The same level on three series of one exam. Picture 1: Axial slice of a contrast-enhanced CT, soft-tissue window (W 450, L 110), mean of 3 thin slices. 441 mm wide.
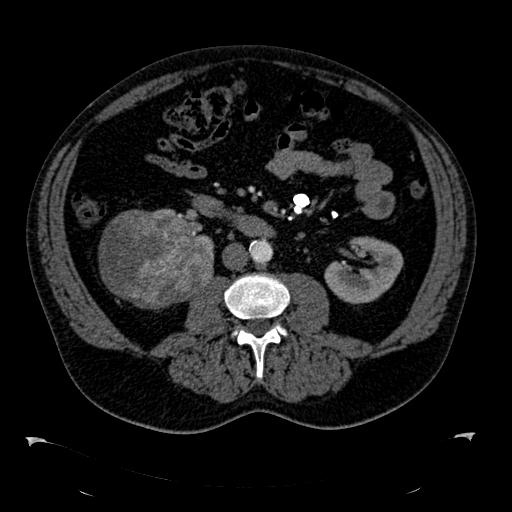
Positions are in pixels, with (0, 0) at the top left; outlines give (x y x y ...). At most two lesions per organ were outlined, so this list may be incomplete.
Selected for measurement: The picture shows a tumor in the right kidney, 102 × 75 mm, averaging 55 HU; outline (132 211 149 213 189 233 205 244 211 260 210 276 199 291 160 306 142 305 116 293 104 281 97 262 97 246 102 232 122 214).
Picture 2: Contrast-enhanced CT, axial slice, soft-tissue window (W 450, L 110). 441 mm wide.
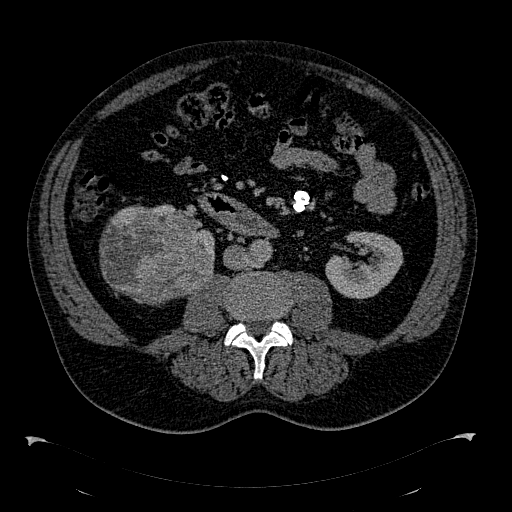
Tumor in the right kidney: 100 mm in long axis, averaging 65 HU; outline (133 205 188 219 209 256 210 273 207 280 187 293 160 302 147 303 129 297 109 284 101 269 100 242 108 221 124 207).
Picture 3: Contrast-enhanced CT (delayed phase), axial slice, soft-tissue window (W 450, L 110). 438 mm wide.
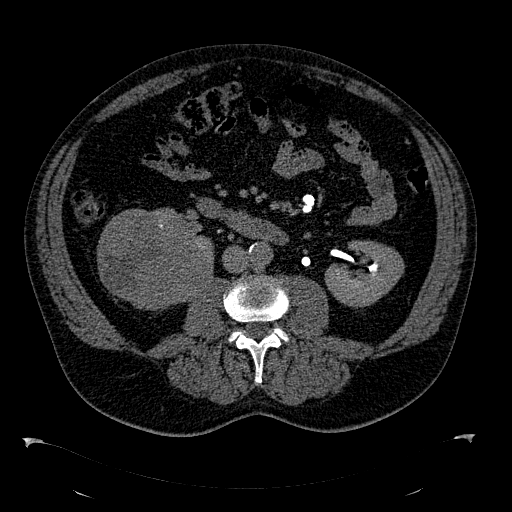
A tumor in the right kidney is seen (102 × 88 mm, averaging 50 HU); outline (164 207 171 208 195 225 197 244 212 263 211 277 202 291 187 299 164 307 142 307 124 299 105 285 97 263 98 241 110 219 122 211 139 209 152 212).
The tumor in the right kidney measures 55 HU on picture 1, 65 HU on picture 2 and 50 HU on picture 3 (delayed phase).
The tumor in the right kidney proved to be clear cell renal cell carcinoma.